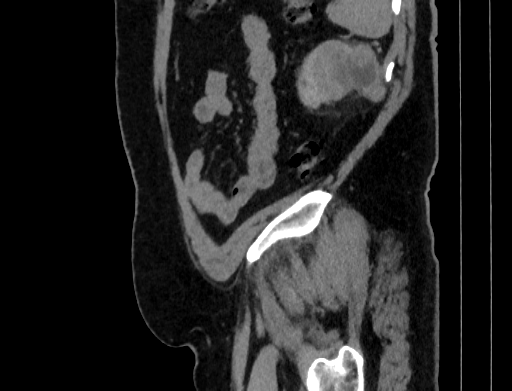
Sagittal reformat of a contrast-enhanced CT (delayed phase), soft-tissue window (W 350, L 50).
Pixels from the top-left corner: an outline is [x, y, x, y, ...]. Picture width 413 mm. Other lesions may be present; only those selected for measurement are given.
The picture shows a left renal mass, 71 × 51 mm; outline [328, 40, 341, 40, 353, 45, 367, 43, 377, 58, 380, 82, 385, 93, 380, 99, 370, 99, 360, 91, 353, 90, 338, 99, 324, 100, 314, 94, 306, 82, 302, 69, 305, 58, 316, 46].
Tissue diagnosis of the left renal mass: renal cell carcinoma of the clear cell type.